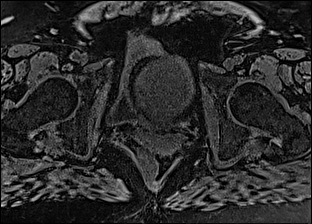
Picture 1: Post-contrast fat-suppressed T1-weighted MRI, axial slice.
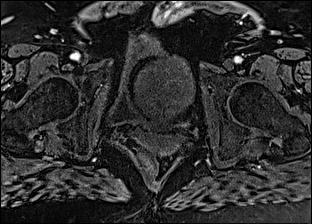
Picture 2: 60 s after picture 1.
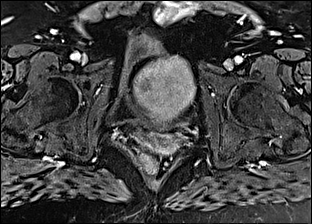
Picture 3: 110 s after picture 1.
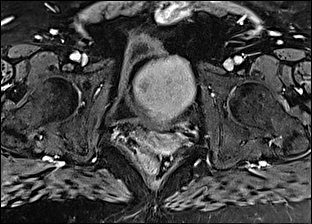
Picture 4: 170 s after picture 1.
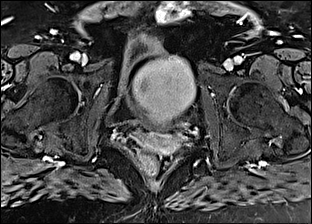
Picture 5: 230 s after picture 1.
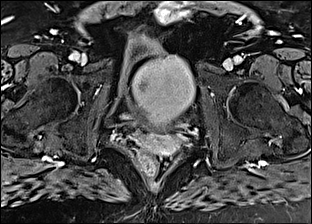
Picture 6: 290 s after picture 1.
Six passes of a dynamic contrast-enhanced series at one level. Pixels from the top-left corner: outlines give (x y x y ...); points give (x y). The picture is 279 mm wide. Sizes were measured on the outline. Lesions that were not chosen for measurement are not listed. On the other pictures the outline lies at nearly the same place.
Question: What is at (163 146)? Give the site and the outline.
Answer: Uterus (part 1 of 2), 36 × 20 mm; outline (147 135 168 135 177 137 181 146 178 152 173 155 164 156 152 153 146 149 142 144 142 139 143 137).
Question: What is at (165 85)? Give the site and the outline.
Answer: Uterus (part 2 of 2), 65 × 58 mm; outline (167 55 174 55 181 58 187 65 195 92 191 104 181 115 163 125 157 125 146 116 134 98 132 77 144 64).